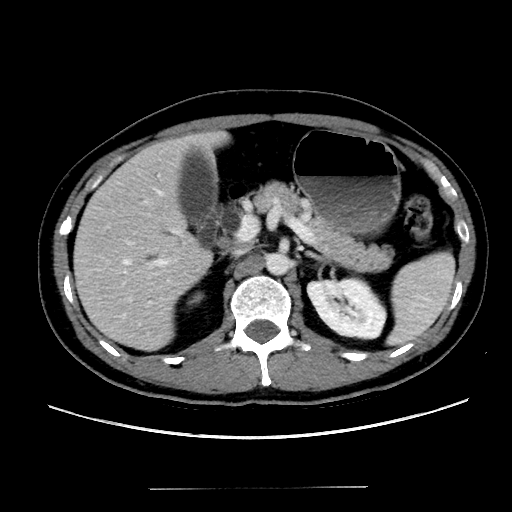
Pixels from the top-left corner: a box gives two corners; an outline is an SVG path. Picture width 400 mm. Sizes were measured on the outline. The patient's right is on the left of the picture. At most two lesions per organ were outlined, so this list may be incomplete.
Measured lesions:
- Perihepatic lymph node (no. 1): 10 mm in short axis; box x1=217 y1=237 x2=228 y2=248
- Perihepatic lymph node (no. 2): 23 × 10 mm; outline M236 237L248 244L244 247L225 253L220 252L221 250L229 246L231 241Z
Axial slice of a contrast-enhanced CT, soft-tissue window.